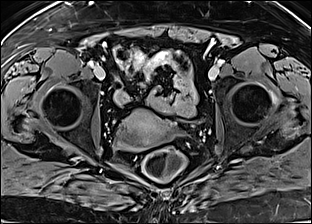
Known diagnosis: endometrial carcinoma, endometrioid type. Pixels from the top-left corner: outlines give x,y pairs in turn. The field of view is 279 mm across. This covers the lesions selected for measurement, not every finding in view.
- Edge of the uterus: 31 × 23 mm; outline (143,109,153,114,158,124,158,132,156,136,152,138,143,138,134,133,130,121,130,115,133,110)
Axial slice of a post-contrast fat-suppressed T1-weighted MRI.